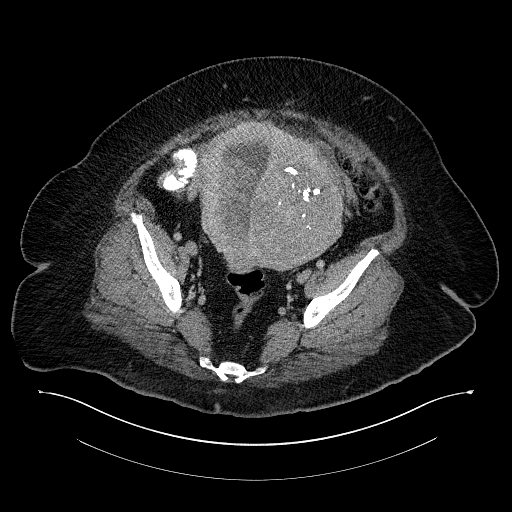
Picture 1: Axial slice of a contrast-enhanced CT, soft-tissue window (W 350, L 50).
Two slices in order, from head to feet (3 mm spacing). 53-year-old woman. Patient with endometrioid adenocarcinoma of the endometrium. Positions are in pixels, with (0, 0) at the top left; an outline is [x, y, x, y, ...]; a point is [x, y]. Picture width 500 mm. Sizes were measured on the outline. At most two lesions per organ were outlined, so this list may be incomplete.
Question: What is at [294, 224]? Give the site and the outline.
Answer: Uterus with the tumor inside it, 15.6 × 14.3 cm; outline [243, 122, 259, 122, 283, 130, 314, 148, 327, 165, 340, 192, 341, 224, 334, 242, 311, 260, 288, 268, 272, 269, 260, 265, 246, 271, 230, 271, 226, 266, 223, 253, 216, 249, 206, 233, 203, 223, 201, 164, 207, 146, 215, 136].
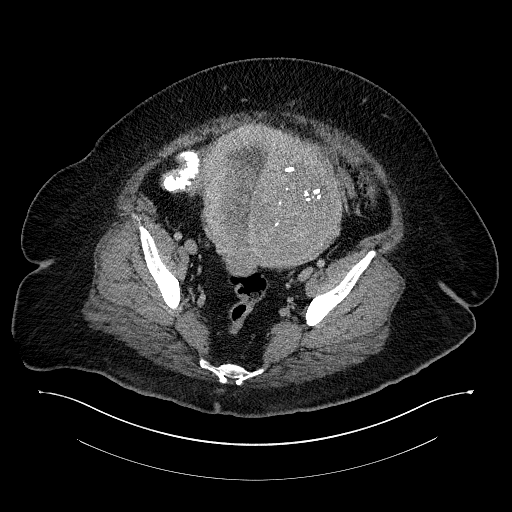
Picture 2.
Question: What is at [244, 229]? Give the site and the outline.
Answer: Uterus with the tumor inside it, 15.0 × 14.2 cm; outline [261, 125, 287, 135, 316, 154, 336, 180, 342, 202, 340, 226, 332, 241, 314, 258, 302, 264, 286, 267, 260, 264, 249, 274, 232, 274, 227, 270, 209, 236, 203, 199, 205, 159, 217, 139, 238, 127].